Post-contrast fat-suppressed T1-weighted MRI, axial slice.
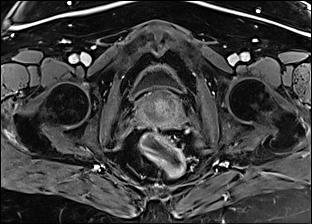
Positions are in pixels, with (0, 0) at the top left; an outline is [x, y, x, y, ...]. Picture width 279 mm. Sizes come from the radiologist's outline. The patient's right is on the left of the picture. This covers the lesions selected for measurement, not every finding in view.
FINDINGS: The uterus is seen (4.2 × 3.2 cm); outline [155, 91, 168, 91, 173, 93, 180, 104, 179, 115, 167, 125, 145, 125, 140, 123, 136, 117, 136, 111, 140, 100, 145, 94].